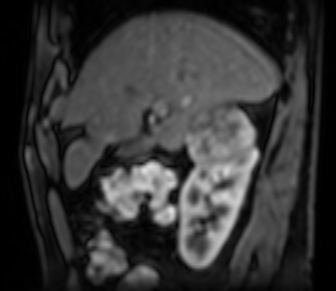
Post-contrast fat-suppressed T1-weighted MRI, sagittal reformat.
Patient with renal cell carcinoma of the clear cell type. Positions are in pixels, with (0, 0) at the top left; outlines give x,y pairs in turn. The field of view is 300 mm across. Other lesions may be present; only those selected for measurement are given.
The picture shows a mass in the right kidney, 6.6 × 5.1 cm; outline (220,104,230,104,243,109,254,129,253,144,210,167,196,167,185,146,186,132,195,115).